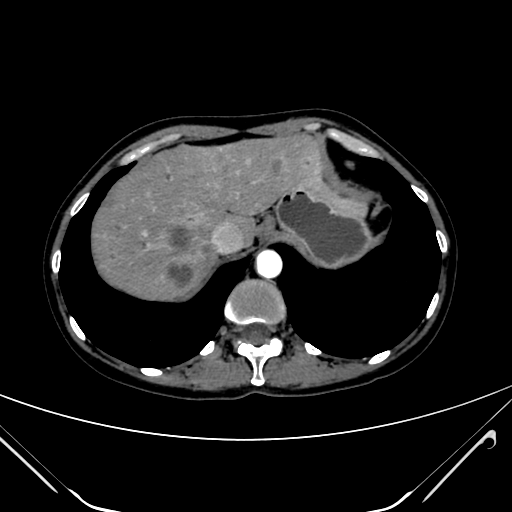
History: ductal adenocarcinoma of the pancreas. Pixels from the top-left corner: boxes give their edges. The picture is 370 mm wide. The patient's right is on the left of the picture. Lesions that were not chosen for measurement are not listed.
The picture shows a hepatic lesion, 2.5 cm in long axis; box (left=162, top=258, right=195, bottom=289). The picture shows a mass in the liver, 2.7 × 2.6 cm; box (left=165, top=221, right=198, bottom=256).
Contrast-enhanced CT, axial slice, soft-tissue window (W 300, L 70).